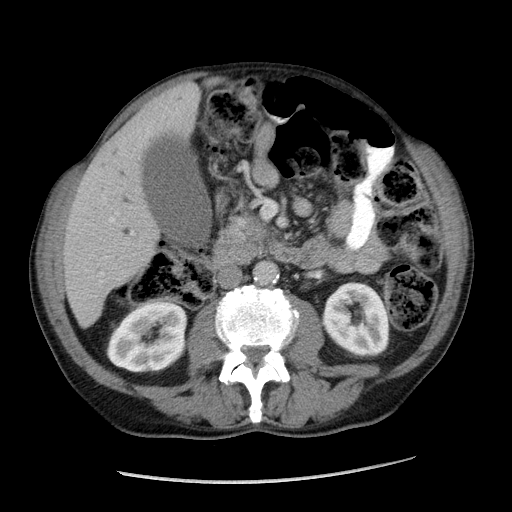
Axial slice of a contrast-enhanced CT, soft-tissue window (W 350, L 50).
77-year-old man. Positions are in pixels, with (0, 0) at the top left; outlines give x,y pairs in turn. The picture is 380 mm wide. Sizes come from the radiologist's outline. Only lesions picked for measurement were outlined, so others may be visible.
Selected for measurement:
- Tumor in the head of the pancreas: 2.1 × 1.6 cm, averaging 60 HU; outline (254,216,258,217,268,229,269,233,268,237,259,240,253,240,248,238,243,229,243,224,246,217)
Pathology of the tumor in the head of the pancreas: pancreatic ductal adenocarcinoma.